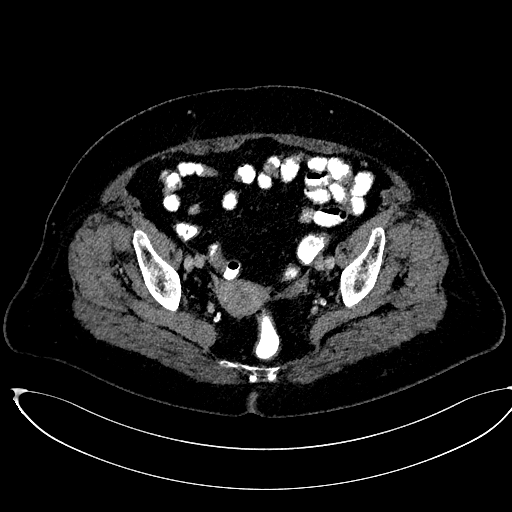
Picture 1: Axial slice of a contrast-enhanced CT (venous phase), soft-tissue window.
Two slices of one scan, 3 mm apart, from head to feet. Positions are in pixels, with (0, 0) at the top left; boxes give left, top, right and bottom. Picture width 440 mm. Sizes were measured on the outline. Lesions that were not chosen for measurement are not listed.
Measured lesion:
- Endometrial mass: 25 mm in long axis; <box>227 283 252 308</box>
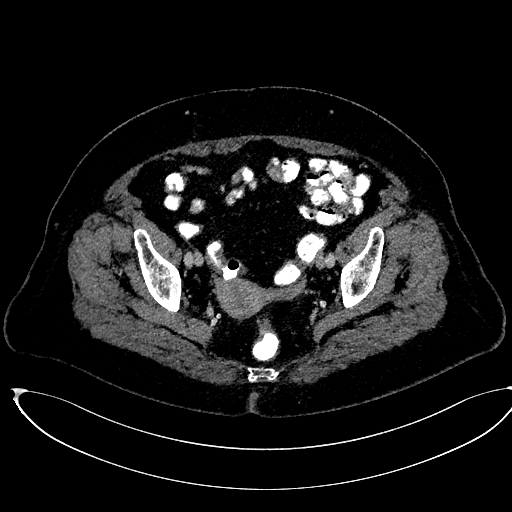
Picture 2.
- Endometrial mass: 31 mm in long axis; <box>221 282 252 311</box>
The endometrial mass proved to be endometrial carcinoma, endometrioid type.